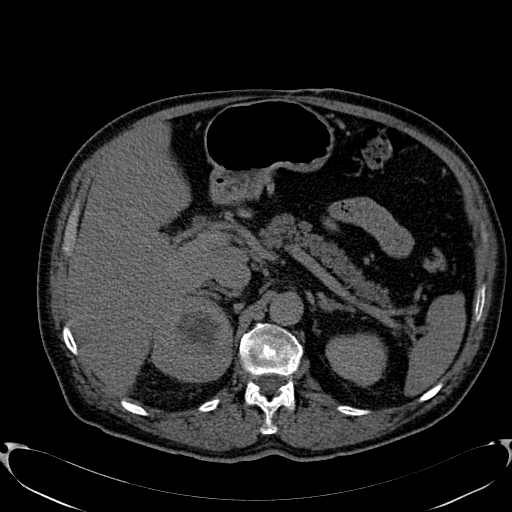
Axial slice of a contrast-enhanced CT (delayed phase), soft-tissue window, mean of 3 thin slices.
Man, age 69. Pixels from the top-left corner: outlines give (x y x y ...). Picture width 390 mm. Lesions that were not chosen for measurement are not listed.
Selected for measurement: Tumor in the right kidney: 6.8 × 6.6 cm; outline (185 296 204 298 221 307 231 325 233 345 230 365 218 379 209 382 174 378 158 369 152 355 153 332 160 312 167 305).
Pathology of the tumor in the right kidney: clear cell renal cell carcinoma.